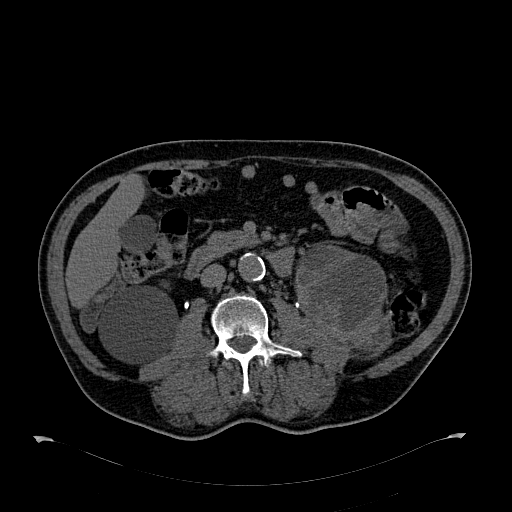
Picture 1: Delayed-phase CT, axial slice, soft-tissue window (W 450, L 110), mean of 3 thin slices.
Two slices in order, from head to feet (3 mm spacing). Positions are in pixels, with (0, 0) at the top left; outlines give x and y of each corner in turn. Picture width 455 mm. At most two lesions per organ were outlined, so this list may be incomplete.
Selected for measurement: The picture shows a left renal mass, 10.5 × 7.5 cm, mean 25 HU; <outline>337 245 365 255 378 265 386 286 386 294 382 309 384 328 377 347 368 351 353 350 336 338 299 304 296 296 294 271 299 259 321 246</outline>.
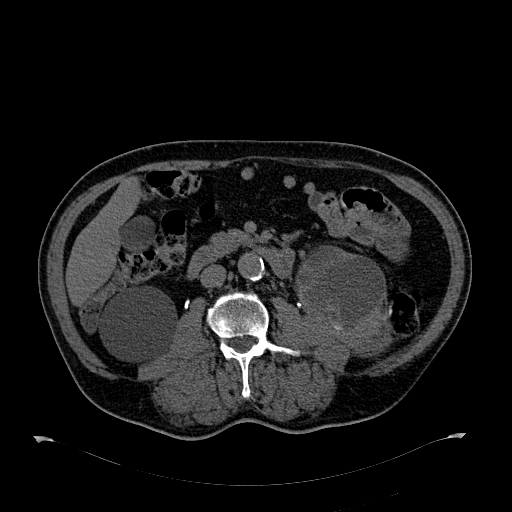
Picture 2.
The picture shows a left renal mass, 10.5 × 7.3 cm, about 25 HU; <outline>331 246 352 251 375 262 385 286 383 315 386 330 380 348 367 351 354 349 306 310 297 294 296 270 302 258 316 250</outline>.
Pathology of the left renal mass: clear cell renal cell carcinoma.